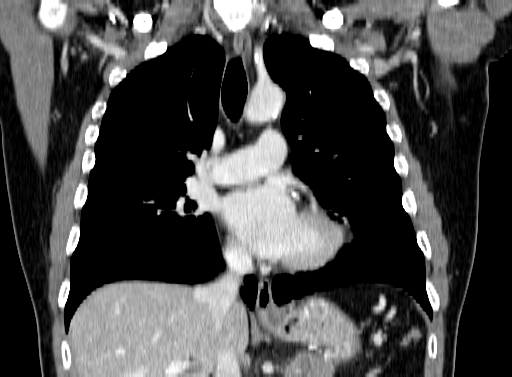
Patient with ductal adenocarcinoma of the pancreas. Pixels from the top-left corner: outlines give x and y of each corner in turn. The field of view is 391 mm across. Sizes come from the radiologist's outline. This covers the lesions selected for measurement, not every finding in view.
Part of the pancreatic mass at the edge of the picture: <outline>299 353 316 353 336 362 331 376 288 376 287 374 296 355</outline>.
Coronal reformat of a CT, soft-tissue window (W 350, L 50).